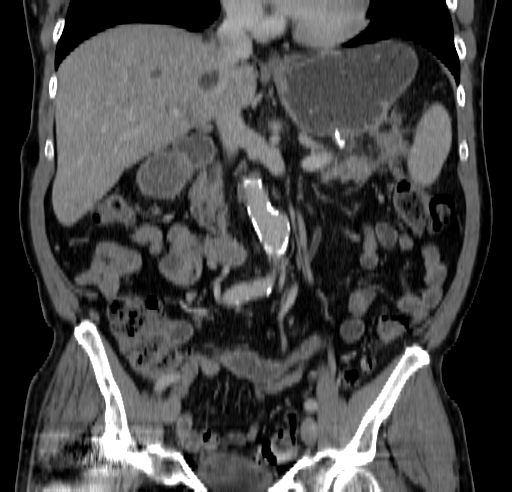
Contrast-enhanced CT (venous phase), coronal reformat, soft-tissue window.
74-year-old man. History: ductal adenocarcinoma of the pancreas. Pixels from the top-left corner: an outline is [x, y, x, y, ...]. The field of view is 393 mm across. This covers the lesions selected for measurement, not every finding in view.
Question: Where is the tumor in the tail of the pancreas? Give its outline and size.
Answer: Outline [390, 114, 401, 114, 398, 127, 408, 130, 402, 137, 408, 142, 408, 149, 396, 162, 382, 161, 382, 166, 365, 179, 332, 170, 345, 156, 380, 155, 383, 150, 375, 147, 376, 142, 371, 138, 379, 133, 391, 131], 69 mm in long axis.